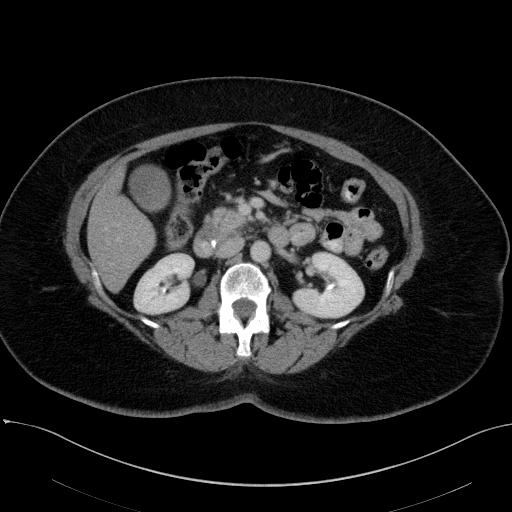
Picture 1: Contrast-enhanced CT, axial slice, soft-tissue window (W 350, L 50).
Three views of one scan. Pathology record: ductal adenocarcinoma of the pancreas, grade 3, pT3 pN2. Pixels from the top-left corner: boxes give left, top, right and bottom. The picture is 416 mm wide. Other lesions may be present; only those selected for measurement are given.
[{"finding": "tumor in the head of the pancreas", "details": "2.1 × 1.2 cm, averaging 50 HU", "box": "<box>203 225 226 240</box>"}]
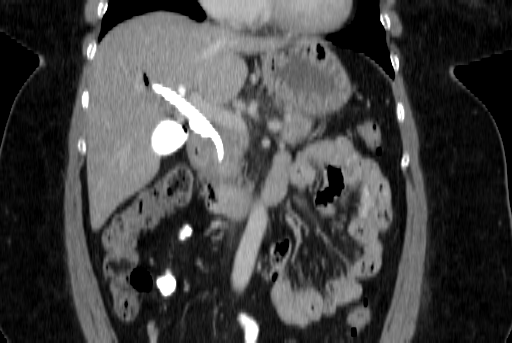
Picture 2: Coronal reformat of a contrast-enhanced CT, soft-tissue window (W 350, L 50).
[{"finding": "tumor in the head of the pancreas", "details": "2.3 × 0.9 cm, mean 45 HU", "box": "<box>203 173 229 183</box>"}]
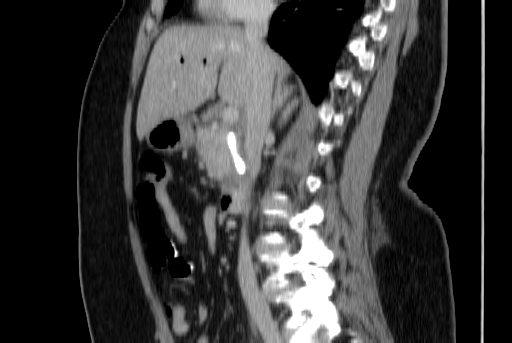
Picture 3: Sagittal reformat of a contrast-enhanced CT, soft-tissue window (W 350, L 50).
[{"finding": "tumor in the head of the pancreas", "details": "1.4 × 1.0 cm, about 50 HU", "box": "<box>227 173 242 183</box>"}]
Over the whole scan the tumor in the head of the pancreas measures 2.1 × 1.2 × 0.9 cm (long axis, short axis, height), about 1.6 mL.